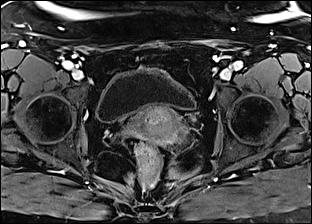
Post-contrast fat-suppressed T1-weighted MRI, axial slice.
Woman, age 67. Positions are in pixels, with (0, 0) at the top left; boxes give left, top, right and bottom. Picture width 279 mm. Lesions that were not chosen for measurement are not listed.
[{"finding": "edge of the uterus", "details": "2.9 × 2.5 cm", "box": "<box>143 107 173 135</box>"}]